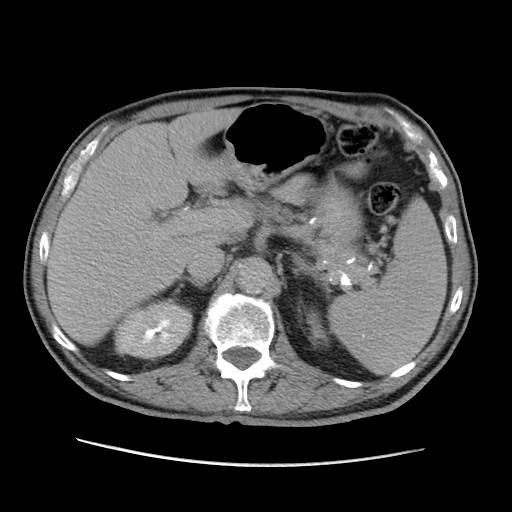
Axial slice of a contrast-enhanced CT (delayed phase), soft-tissue window (W 350, L 50).
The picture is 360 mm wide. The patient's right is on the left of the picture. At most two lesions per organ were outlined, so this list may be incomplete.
Measured lesion:
- Tumor in the pancreas: 31 mm in long axis, mean 85 HU